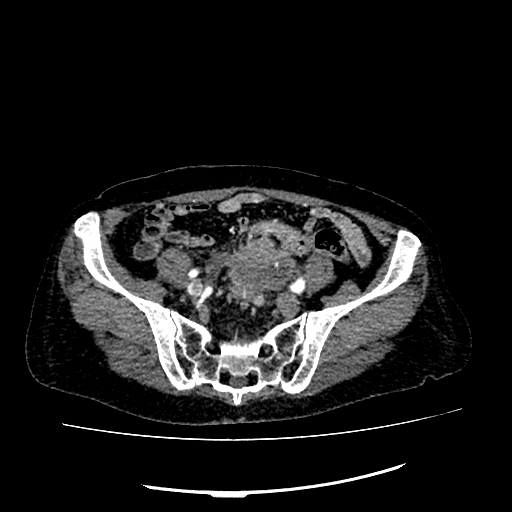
Picture 1: Contrast-enhanced CT, axial slice, soft-tissue window (W 300, L 70).
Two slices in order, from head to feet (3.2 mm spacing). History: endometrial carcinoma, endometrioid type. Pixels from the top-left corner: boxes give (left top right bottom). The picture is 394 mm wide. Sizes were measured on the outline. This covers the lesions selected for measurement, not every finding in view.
- Pelvic mass: 5.1 × 3.3 cm; box (229 249 294 291)
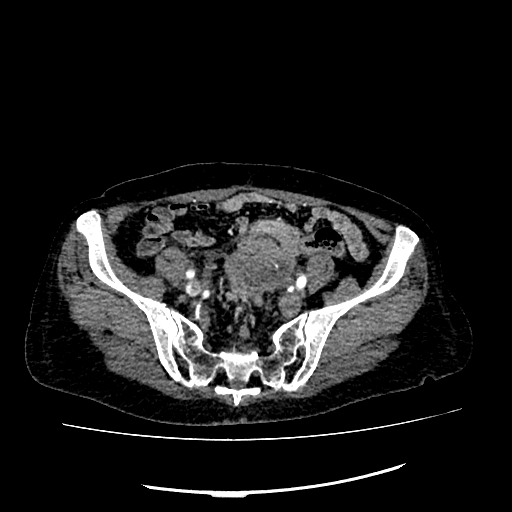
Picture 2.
- Pelvic mass: 5.3 × 4.3 cm; box (227 237 295 293)